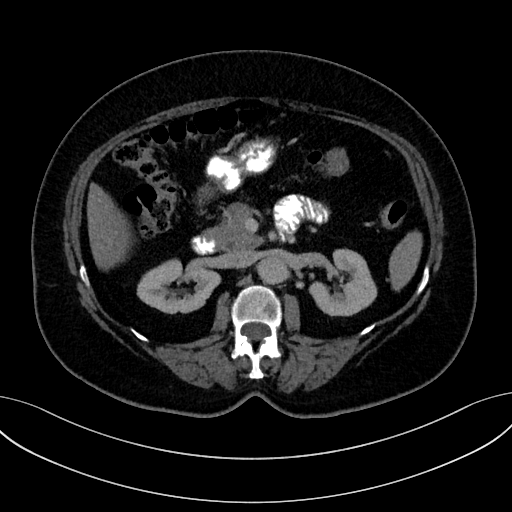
Venous-phase CT, axial slice, soft-tissue window, mean of 3 thin slices.
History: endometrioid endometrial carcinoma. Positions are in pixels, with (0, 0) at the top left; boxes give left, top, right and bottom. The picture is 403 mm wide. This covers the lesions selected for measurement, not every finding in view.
Measured lesion: The picture shows a spinal lesion, 1.3 × 1.0 cm; <box>263 302 276 317</box>.